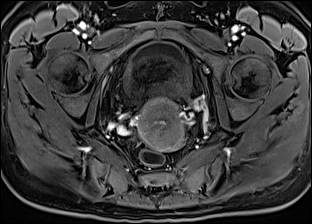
Picture 1: Oblique axial slice of a post-contrast fat-suppressed T1-weighted MRI.
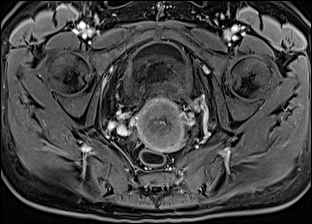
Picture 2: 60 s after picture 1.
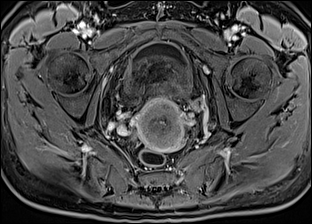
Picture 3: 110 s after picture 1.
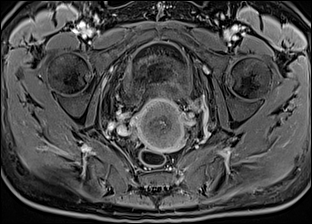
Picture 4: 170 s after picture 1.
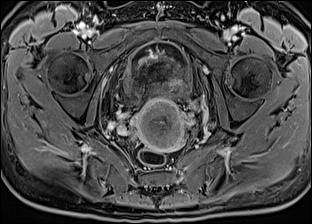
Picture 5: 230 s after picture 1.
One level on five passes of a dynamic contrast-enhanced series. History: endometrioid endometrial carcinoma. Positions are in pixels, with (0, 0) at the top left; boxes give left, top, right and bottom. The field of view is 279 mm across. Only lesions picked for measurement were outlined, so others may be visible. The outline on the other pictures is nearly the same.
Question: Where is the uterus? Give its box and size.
Answer: <box>135 98 184 152</box>, 52 × 44 mm.